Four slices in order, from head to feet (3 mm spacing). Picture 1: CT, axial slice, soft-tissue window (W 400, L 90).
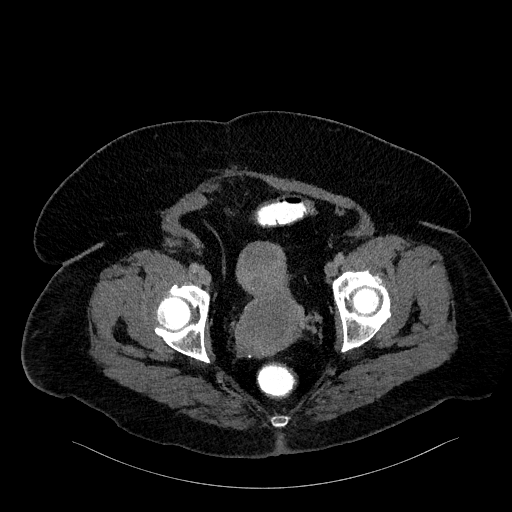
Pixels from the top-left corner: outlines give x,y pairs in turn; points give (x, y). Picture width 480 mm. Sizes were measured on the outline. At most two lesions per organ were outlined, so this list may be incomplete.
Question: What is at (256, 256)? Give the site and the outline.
Answer: Uterus with the tumor inside it, 10.9 cm in long axis, mean 60 HU; outline (260,241,272,243,285,255,286,287,302,307,303,314,301,329,287,347,264,356,251,356,237,349,234,332,245,307,257,297,242,288,237,279,236,269,245,245).
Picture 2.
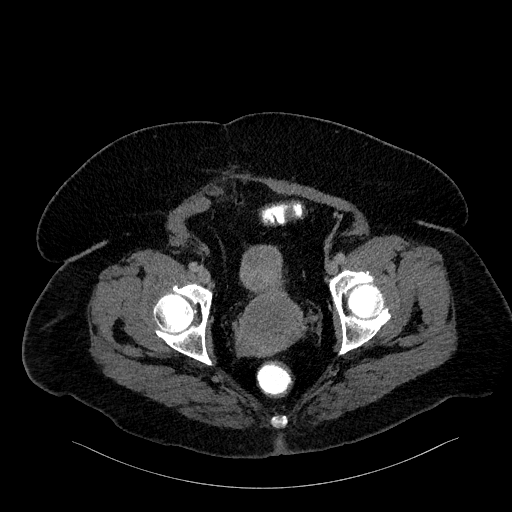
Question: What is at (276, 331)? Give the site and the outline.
Answer: Uterus with the tumor inside it, 10.9 × 6.0 cm, about 60 HU; outline (268,244,282,254,280,276,283,288,300,311,303,330,297,342,275,353,238,356,235,349,238,322,248,304,260,293,242,283,240,265,250,247).
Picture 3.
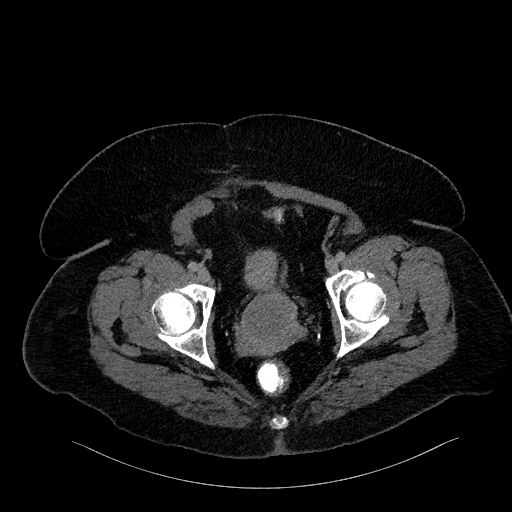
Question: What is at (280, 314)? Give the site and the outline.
Answer: Uterus with the tumor inside it, 10.4 cm in long axis, mean 55 HU; outline (269,248,277,261,273,277,276,290,294,302,296,306,295,321,302,324,307,335,271,354,244,356,237,349,238,330,243,314,256,296,245,279,245,261,250,253).
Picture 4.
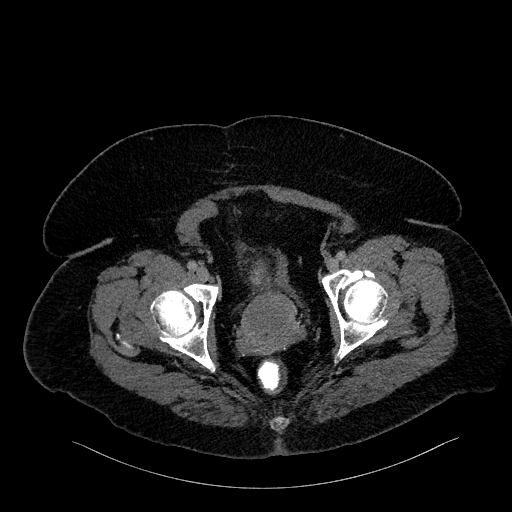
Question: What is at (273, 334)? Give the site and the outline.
Answer: Uterus with the tumor inside it, 9.4 × 6.3 cm, about 45 HU; outline (266,259,271,266,270,278,274,289,294,302,295,319,305,330,306,337,271,353,240,355,236,348,239,327,248,306,258,295,250,281,250,270,257,260).
Tissue diagnosis of the tumor in the uterus: endometrial carcinoma, endometrioid type.